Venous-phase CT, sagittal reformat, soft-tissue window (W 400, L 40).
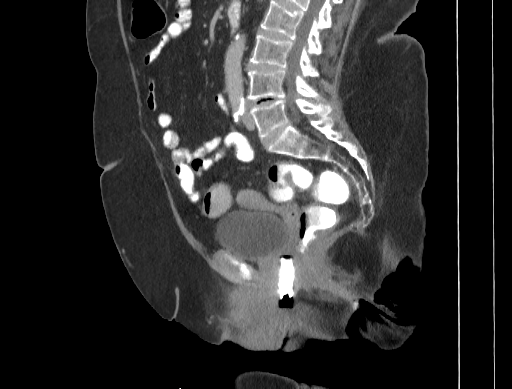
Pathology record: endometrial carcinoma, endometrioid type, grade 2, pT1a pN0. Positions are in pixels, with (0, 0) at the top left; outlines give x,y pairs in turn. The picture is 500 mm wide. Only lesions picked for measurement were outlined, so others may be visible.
Uterus with the tumor inside it: 65 × 23 mm, mean 50 HU; outline (250,189,276,206,286,206,294,201,298,206,299,216,295,218,294,223,287,223,281,215,274,211,242,207,237,203,238,192).